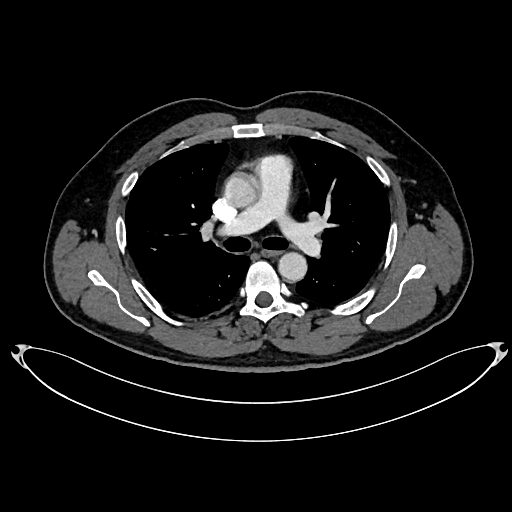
Picture 1: Axial slice of an arterial-phase CT through the chest, soft-tissue window.
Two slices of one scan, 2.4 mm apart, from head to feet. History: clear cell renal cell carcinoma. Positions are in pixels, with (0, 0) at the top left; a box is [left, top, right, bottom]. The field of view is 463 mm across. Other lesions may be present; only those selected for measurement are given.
The outer part of the mediastinal lymph node is seen (6 × 3 mm); box [254, 241, 258, 247].
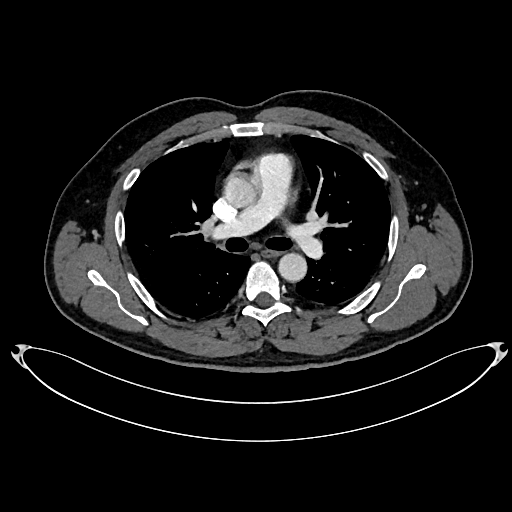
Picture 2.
The picture shows a mediastinal lymph node, 5 mm in short axis; box [250, 243, 261, 248].